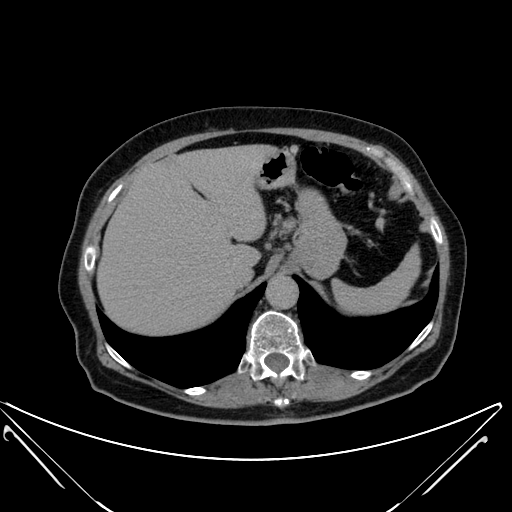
Picture 1: Contrast-enhanced CT, axial slice, soft-tissue window (W 350, L 50), mean of 3 thin slices.
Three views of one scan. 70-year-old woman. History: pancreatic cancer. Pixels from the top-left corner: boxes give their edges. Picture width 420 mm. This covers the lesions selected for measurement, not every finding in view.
[{"finding": "perigastric lymph node", "details": "1.7 × 1.2 cm", "box": "(left=281, top=216, right=296, bottom=234)"}]
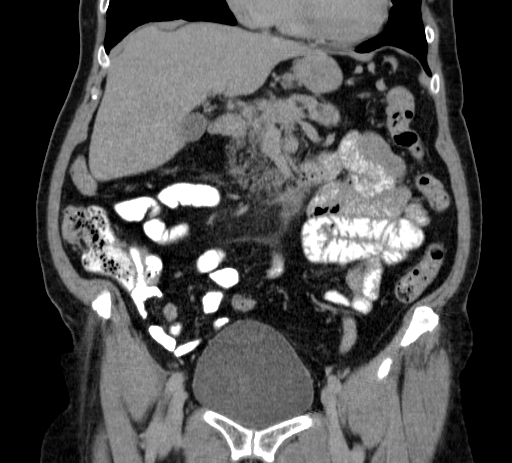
Picture 2: Coronal reformat of a contrast-enhanced CT, soft-tissue window (W 350, L 50).
[{"finding": "perigastric lymph node", "details": "1.4 cm in short axis", "box": "(left=280, top=73, right=295, bottom=87)"}]
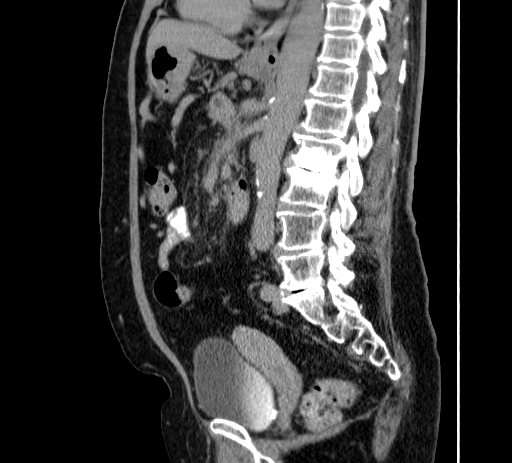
Picture 3: Sagittal reformat of a contrast-enhanced CT, soft-tissue window.
[{"finding": "perigastric lymph node", "details": "1.3 cm in short axis", "box": "(left=216, top=73, right=238, bottom=87)"}]
In three dimensions the perigastric lymph node is 1.7 × 1.2 × 1.2 cm (long axis, short axis, height), with a volume near 1.5 mL.